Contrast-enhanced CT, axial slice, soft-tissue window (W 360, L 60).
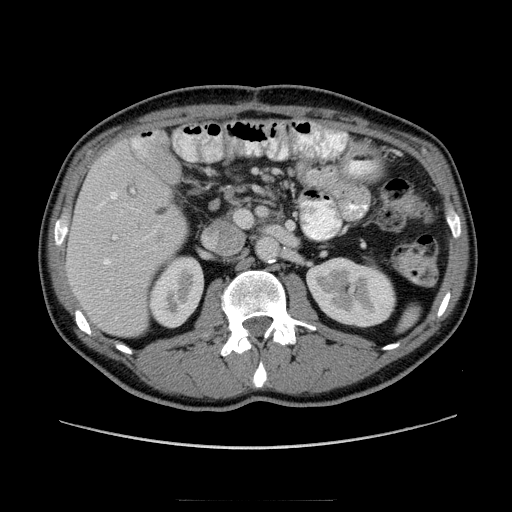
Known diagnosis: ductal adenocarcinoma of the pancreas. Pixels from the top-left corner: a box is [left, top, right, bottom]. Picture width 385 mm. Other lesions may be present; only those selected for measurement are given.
FINDINGS: Retroperitoneal lymph node: 10 × 8 mm, about 70 HU; box [223, 188, 234, 200].